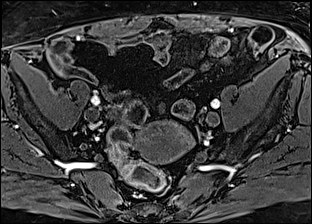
Picture 1: Axial slice of a post-contrast fat-suppressed T1-weighted MRI.
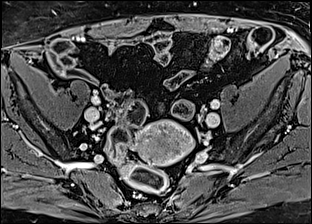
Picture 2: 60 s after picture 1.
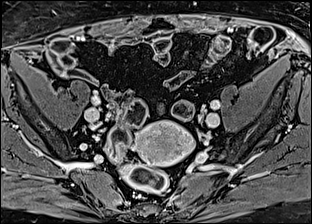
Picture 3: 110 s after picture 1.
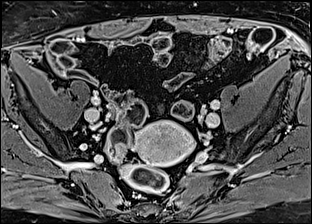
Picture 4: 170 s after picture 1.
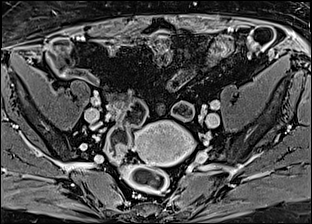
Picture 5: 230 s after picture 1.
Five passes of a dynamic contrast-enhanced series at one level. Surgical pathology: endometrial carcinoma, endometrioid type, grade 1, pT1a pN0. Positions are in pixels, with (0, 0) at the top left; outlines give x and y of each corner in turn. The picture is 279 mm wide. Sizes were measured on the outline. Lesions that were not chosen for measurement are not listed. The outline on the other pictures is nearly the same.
FINDINGS: Uterus (wall and tumor together): 56 × 43 mm; <outline>169 120 186 129 196 145 188 156 171 166 152 165 144 162 135 149 135 131 149 123</outline>.
Signal of the uterus (wall and tumor together), relative to picture 1: 1.8× on picture 2, 1.9× on picture 3, 1.9× on picture 4 and 1.9× on picture 5.